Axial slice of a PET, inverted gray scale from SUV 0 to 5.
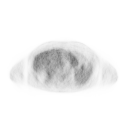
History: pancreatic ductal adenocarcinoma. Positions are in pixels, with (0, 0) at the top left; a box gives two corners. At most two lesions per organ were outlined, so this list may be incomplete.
Selected for measurement: The outer part of the region outlined for the tumor in the tail of the pancreas is seen (mean SUV about 2.1); box x1=81 y1=64 x2=83 y2=70.